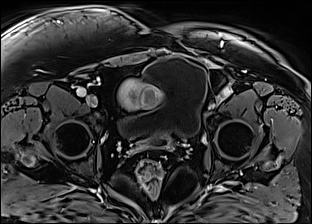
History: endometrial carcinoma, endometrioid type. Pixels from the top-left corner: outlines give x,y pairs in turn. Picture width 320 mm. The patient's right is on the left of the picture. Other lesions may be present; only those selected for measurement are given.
The picture shows the edge of the uterus (part 1 of 2), 50 mm in long axis; outline (133,77,140,78,143,81,158,88,164,97,152,109,142,108,128,111,117,101,116,93,122,80). Edge of the uterus (part 2 of 2): 46 mm in long axis; outline (165,128,172,139,172,149,169,151,164,149,147,149,132,155,130,154,130,150,134,148,137,141,146,139,156,130).
Post-contrast fat-suppressed T1-weighted MRI, axial slice.